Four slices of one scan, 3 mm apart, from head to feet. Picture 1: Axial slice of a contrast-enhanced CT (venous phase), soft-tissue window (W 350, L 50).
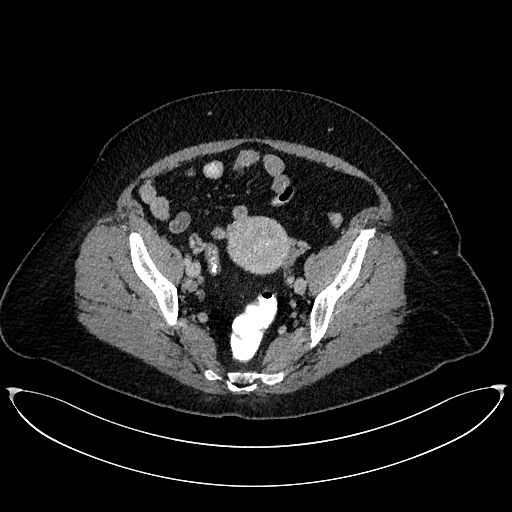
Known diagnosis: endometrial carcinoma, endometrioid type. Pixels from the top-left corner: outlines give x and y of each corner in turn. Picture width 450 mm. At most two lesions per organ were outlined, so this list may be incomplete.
- Pelvic lymph node: 15 × 13 mm, averaging 60 HU; <outline>184 279 190 279 196 282 196 289 190 292 186 290 183 292 181 291 181 286</outline>
- Uterus with the tumor inside it: 55 × 51 mm, about 100 HU; <outline>263 216 277 221 287 240 287 252 283 261 263 273 248 271 237 264 227 247 231 227 242 219</outline>
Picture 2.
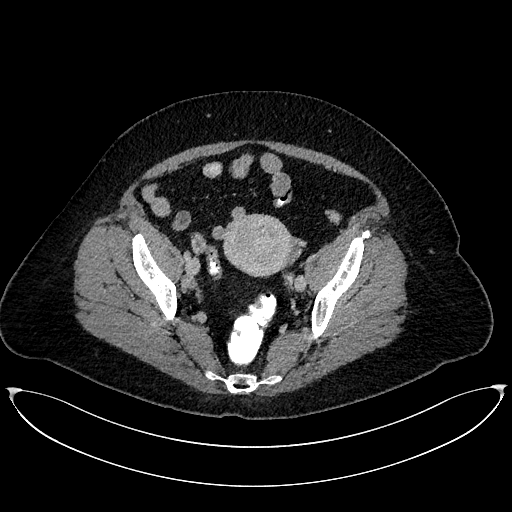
- Pelvic lymph node: 17 × 15 mm, mean 60 HU; <outline>185 275 189 275 194 278 196 287 193 290 184 293 181 289 181 278</outline>
- Uterus with the tumor inside it: 60 mm in long axis, about 100 HU; <outline>261 213 272 216 283 224 288 233 290 247 285 262 279 269 266 275 252 276 230 263 224 252 223 238 231 222 247 214</outline>
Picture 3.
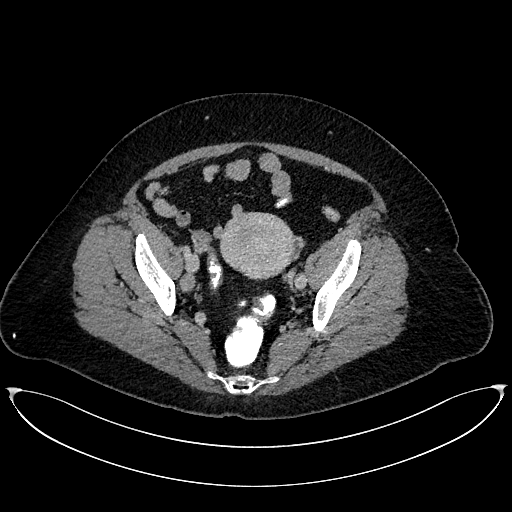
- Pelvic lymph node: 14 mm in short axis, mean 65 HU; <outline>183 275 192 275 195 282 194 287 187 292 183 292 180 285 180 279</outline>
- Uterus with the tumor inside it: 65 × 60 mm, mean 100 HU; <outline>247 212 262 212 276 217 285 223 292 239 291 254 287 262 275 274 262 279 254 279 228 264 221 254 220 243 225 226 233 218</outline>
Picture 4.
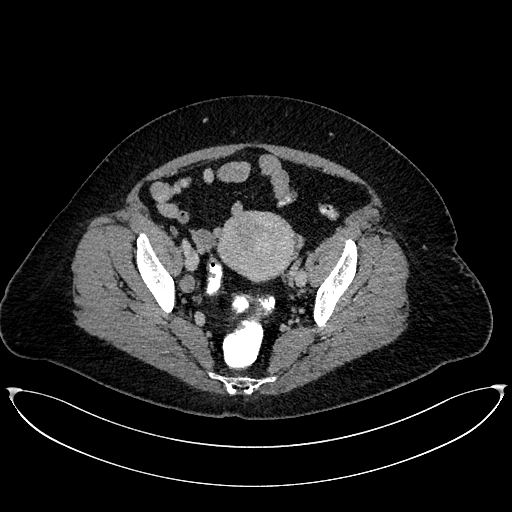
- Pelvic lymph node: 17 × 14 mm, averaging 50 HU; <outline>186 274 192 276 195 283 194 289 190 292 184 292 179 285 182 276</outline>
- Uterus with the tumor inside it: 70 × 63 mm, mean 95 HU; <outline>261 211 274 214 288 223 295 237 294 252 287 265 275 276 264 281 253 281 240 274 218 253 217 246 224 225 240 212</outline>